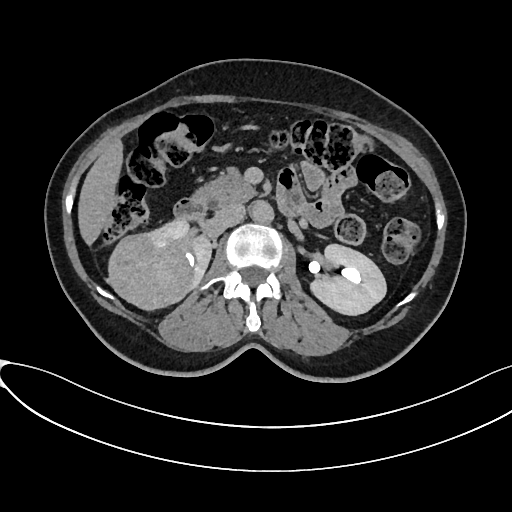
Picture 1: Axial slice of a delayed-phase CT, soft-tissue window.
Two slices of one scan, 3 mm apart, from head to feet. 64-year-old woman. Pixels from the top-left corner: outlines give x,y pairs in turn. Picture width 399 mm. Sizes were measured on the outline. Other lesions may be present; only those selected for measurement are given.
FINDINGS: Tumor in the right kidney: 6.6 cm in long axis; outline (142,234,156,247,169,245,179,248,191,272,191,281,184,296,167,306,144,308,120,295,110,280,110,261,118,242,131,235).
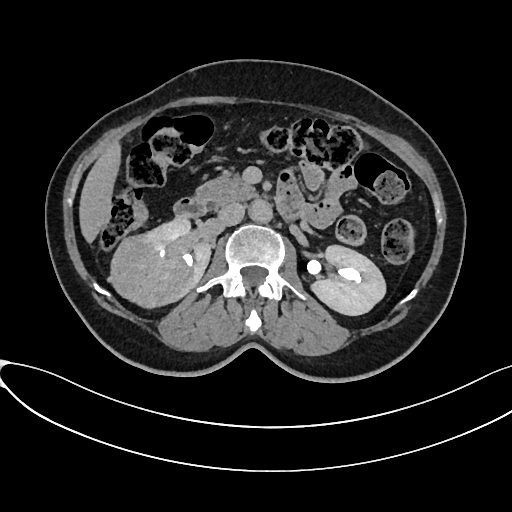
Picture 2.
FINDINGS: Tumor in the right kidney: 6.4 × 4.5 cm; outline (131,235,140,235,148,239,159,256,164,259,175,258,184,261,189,266,192,276,188,290,176,299,155,306,143,306,121,294,114,287,112,279,112,265,120,243).
IMPRESSION: The tumor in the right kidney proved to be clear cell renal cell carcinoma.